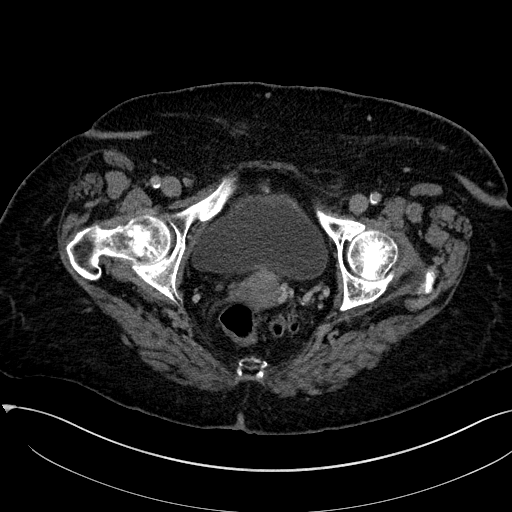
Picture 1: Contrast-enhanced CT, axial slice, soft-tissue window (W 400, L 90).
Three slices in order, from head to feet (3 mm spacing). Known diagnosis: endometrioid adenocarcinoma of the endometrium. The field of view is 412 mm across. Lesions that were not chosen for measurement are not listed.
- Uterus: 36 × 30 mm
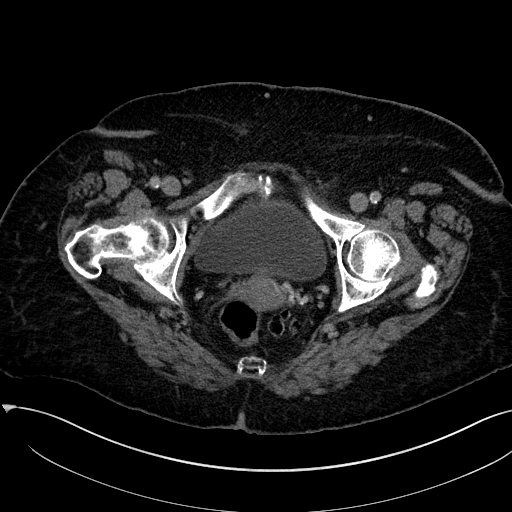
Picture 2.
- Uterus: 39 × 28 mm
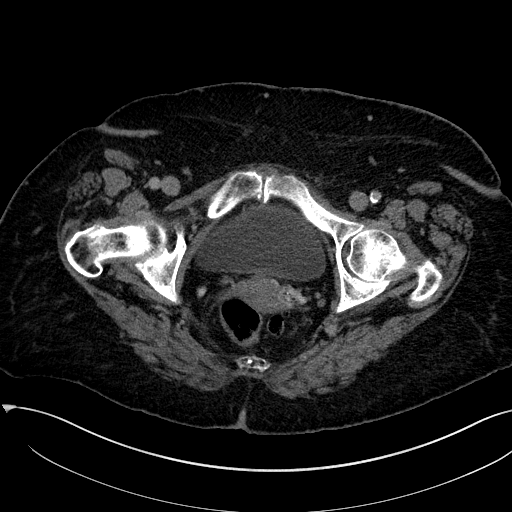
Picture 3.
- Uterus: 43 × 27 mm